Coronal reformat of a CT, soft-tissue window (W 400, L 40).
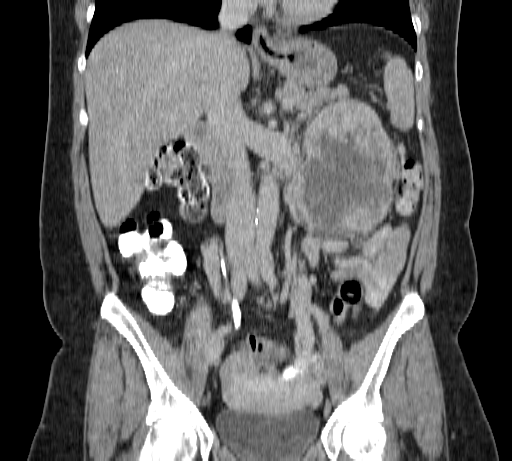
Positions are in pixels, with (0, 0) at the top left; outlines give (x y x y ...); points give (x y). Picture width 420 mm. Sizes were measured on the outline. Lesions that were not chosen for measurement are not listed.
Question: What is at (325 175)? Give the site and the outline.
Answer: Tumor in the left kidney, 11.5 × 8.4 cm; outline (337 99 358 99 367 103 377 114 396 158 394 173 396 177 392 184 389 211 371 229 365 230 354 237 343 237 337 233 321 233 316 229 306 229 298 209 292 203 289 184 298 174 306 156 302 141 308 125 328 103).
Pathology of the tumor in the left kidney: clear cell RCC.